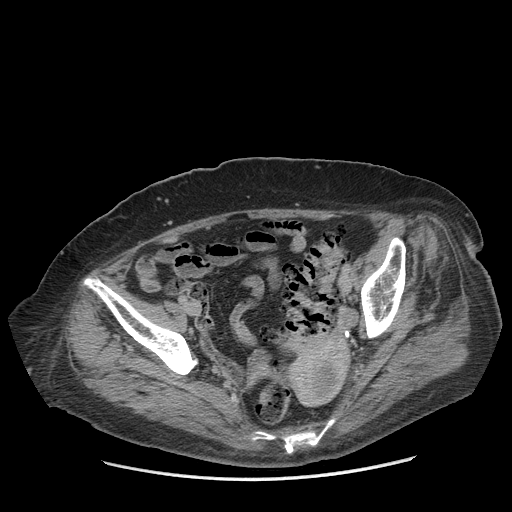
Picture 1: CT, axial slice, soft-tissue window (W 400, L 40).
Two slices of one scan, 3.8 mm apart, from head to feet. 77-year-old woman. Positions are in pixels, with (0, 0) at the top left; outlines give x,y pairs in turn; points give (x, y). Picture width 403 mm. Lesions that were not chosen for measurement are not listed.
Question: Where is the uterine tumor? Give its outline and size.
Answer: Outline (319,358,330,358,335,361,338,366,339,380,331,395,323,399,316,399,313,398,309,379,310,366,314,360), 3.5 cm in long axis, averaging 65 HU.
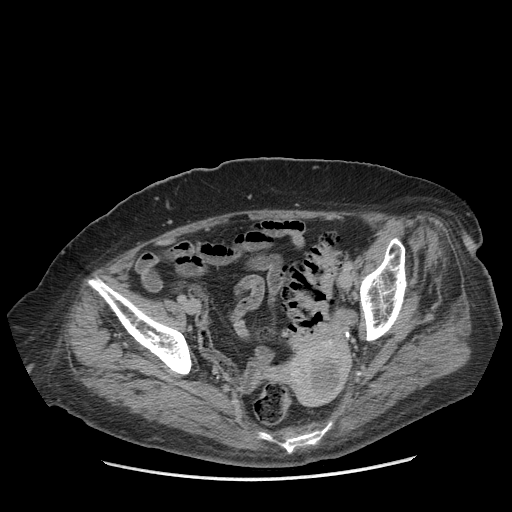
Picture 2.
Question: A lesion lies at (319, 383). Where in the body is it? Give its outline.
Answer: Uterine tumor, 3.5 × 2.8 cm, about 60 HU; outline (314,356,334,356,340,361,341,375,336,391,329,396,317,396,311,390,308,365,311,358).
The uterine tumor proved to be endometrioid endometrial carcinoma.